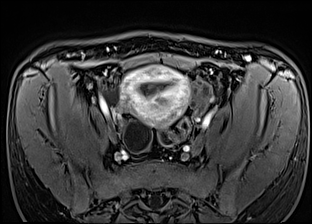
Picture 1: Post-contrast fat-suppressed T1-weighted MRI, oblique axial slice.
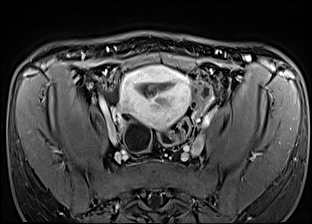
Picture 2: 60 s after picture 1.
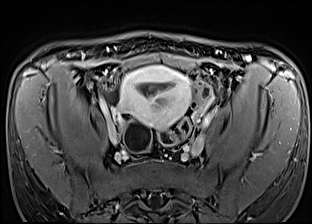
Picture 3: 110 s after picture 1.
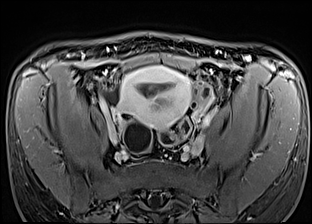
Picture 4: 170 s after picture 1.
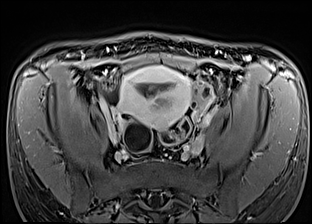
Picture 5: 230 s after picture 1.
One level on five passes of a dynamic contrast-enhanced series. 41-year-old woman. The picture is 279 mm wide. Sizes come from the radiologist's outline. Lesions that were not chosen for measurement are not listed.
Uterus (wall and tumor together): 6.9 cm in long axis.
Pathology of the tumor in the uterus: endometrial carcinoma, endometrioid type.